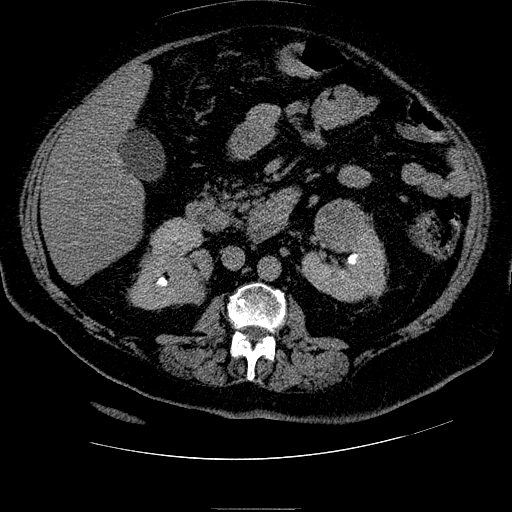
Picture 1: Axial slice of a contrast-enhanced CT (delayed phase), soft-tissue window (W 300, L 70).
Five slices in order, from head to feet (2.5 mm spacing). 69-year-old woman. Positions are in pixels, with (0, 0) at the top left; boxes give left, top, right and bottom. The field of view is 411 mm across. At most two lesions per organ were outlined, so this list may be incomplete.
FINDINGS: A tumor in the right kidney is seen (5.2 × 3.2 cm); <box>164 245 205 304</box>.
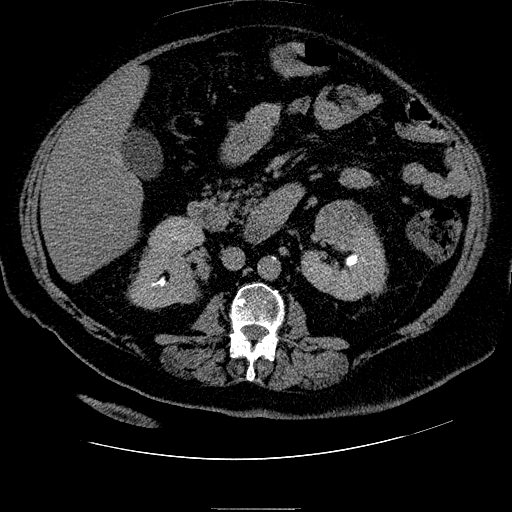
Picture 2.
FINDINGS: The picture shows a tumor in the right kidney, 5.0 cm in long axis; <box>165 244 197 303</box>.
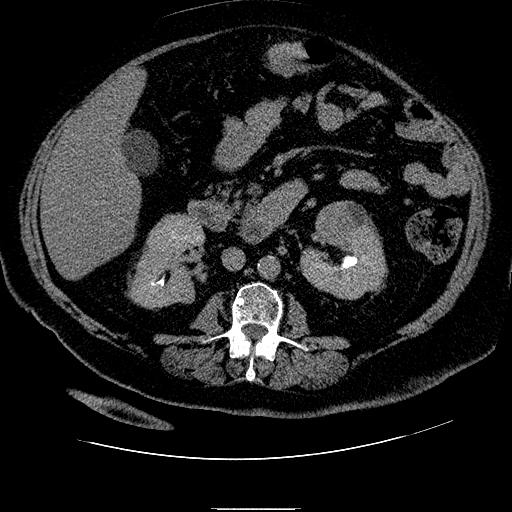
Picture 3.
FINDINGS: Edge of the tumor in the right kidney: 3.2 × 2.0 cm; <box>170 266 196 304</box>.
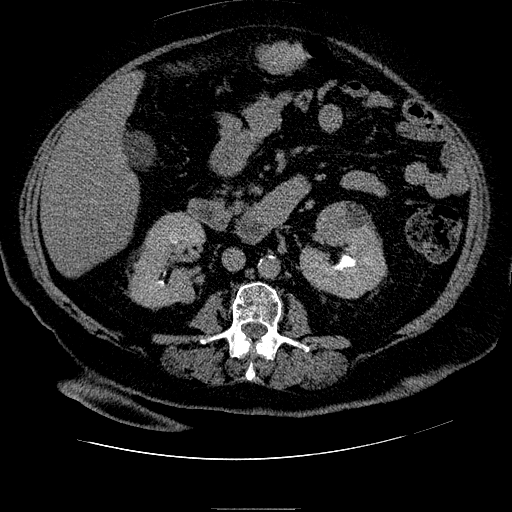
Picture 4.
FINDINGS: Outer part of the tumor in the right kidney: 3.0 cm in long axis; <box>169 268 196 302</box>.
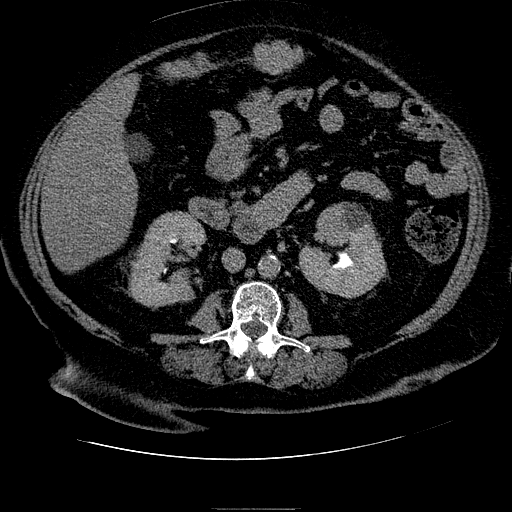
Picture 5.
FINDINGS: The picture shows the edge of the tumor in the right kidney, 2.8 cm in long axis; <box>170 269 195 301</box>.
IMPRESSION: Tissue diagnosis of the tumor in the right kidney: clear cell renal cell carcinoma.